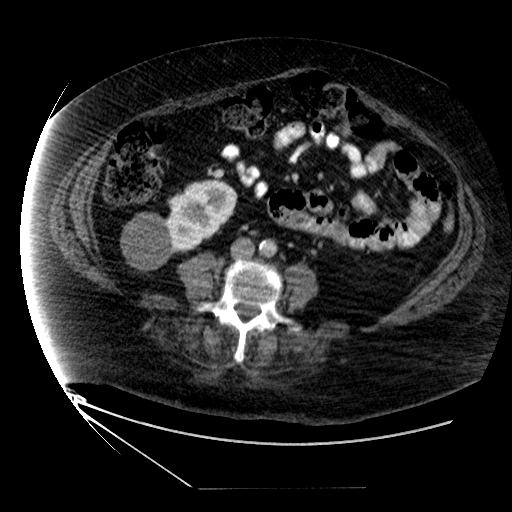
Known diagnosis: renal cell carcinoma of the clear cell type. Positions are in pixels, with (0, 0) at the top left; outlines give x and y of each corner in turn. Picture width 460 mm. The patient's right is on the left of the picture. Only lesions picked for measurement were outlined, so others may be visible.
- Right renal mass: 54 mm in long axis, mean 60 HU; <outline>142 212 151 212 158 215 164 222 170 235 171 250 169 257 163 264 154 269 143 271 136 269 127 261 121 249 120 239 124 227 133 216</outline>
Axial slice of a contrast-enhanced CT, soft-tissue window (W 400, L 90).